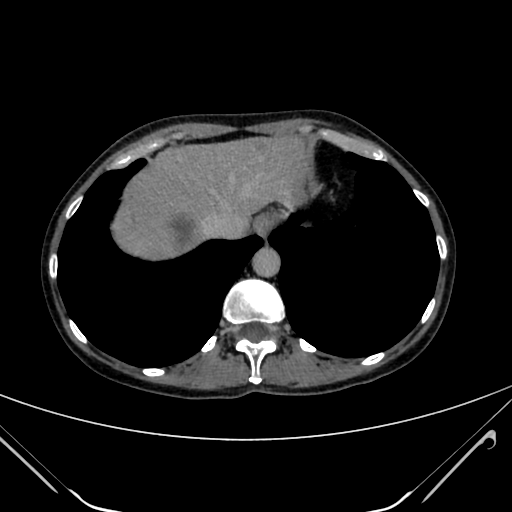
Axial slice of a contrast-enhanced CT, soft-tissue window (W 400, L 90).
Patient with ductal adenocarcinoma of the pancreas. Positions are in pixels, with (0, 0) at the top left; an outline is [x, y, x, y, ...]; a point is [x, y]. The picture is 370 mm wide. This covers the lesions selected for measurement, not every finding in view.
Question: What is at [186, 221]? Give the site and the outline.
Answer: Hepatic mass, 3.0 × 2.4 cm, averaging 50 HU; outline [178, 210, 189, 210, 197, 215, 199, 221, 199, 240, 196, 246, 189, 249, 184, 250, 176, 248, 168, 232, 169, 219].